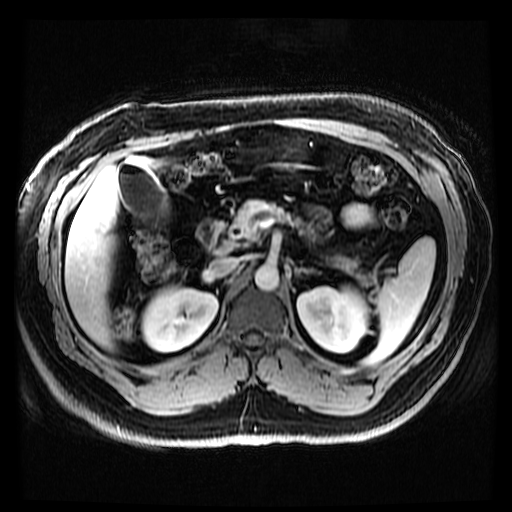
Post-contrast fat-suppressed T1-weighted MRI, axial slice.
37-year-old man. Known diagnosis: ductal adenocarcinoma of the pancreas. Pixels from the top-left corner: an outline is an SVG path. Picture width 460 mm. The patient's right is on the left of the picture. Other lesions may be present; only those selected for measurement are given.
Measured lesion:
- Outer part of the retroperitoneal lymph node: 6 mm in short axis; outline M221 239H224L234 242H249L250 245L248 246L235 247L225 245L220 242Z